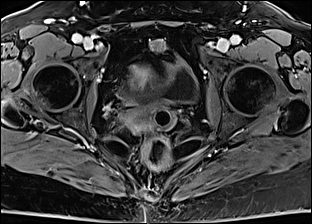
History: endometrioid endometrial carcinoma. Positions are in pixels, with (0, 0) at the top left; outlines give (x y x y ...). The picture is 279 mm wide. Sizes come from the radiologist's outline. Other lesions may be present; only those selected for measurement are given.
Outer part of the uterus: 29 × 27 mm; outline (131 64 146 64 153 68 158 77 155 81 148 82 141 92 134 92 129 89 128 67).
Post-contrast fat-suppressed T1-weighted MRI, axial slice.